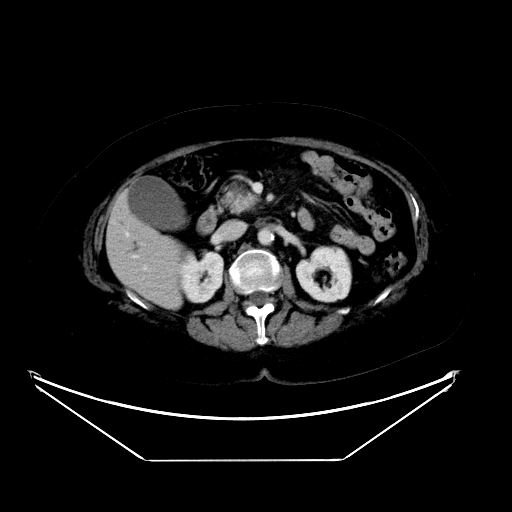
Axial slice of a contrast-enhanced CT, soft-tissue window (W 300, L 70).
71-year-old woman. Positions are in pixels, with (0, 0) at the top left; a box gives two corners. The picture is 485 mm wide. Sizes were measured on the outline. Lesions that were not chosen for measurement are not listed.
Measured lesion:
- Mass in the head of the pancreas: 19 × 17 mm, averaging 25 HU; box x1=230 y1=181 x2=247 y2=198
Tissue diagnosis of the mass in the head of the pancreas: ductal adenocarcinoma of the pancreas.